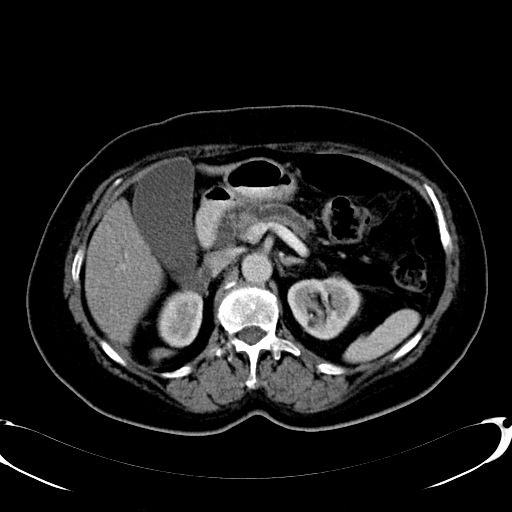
Contrast-enhanced CT, axial slice, soft-tissue window (W 300, L 70).
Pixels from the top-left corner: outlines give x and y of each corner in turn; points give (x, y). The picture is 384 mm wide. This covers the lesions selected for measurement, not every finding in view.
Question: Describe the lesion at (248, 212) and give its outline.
Answer: Mass in the head of the pancreas, 2.5 cm in long axis, averaging 50 HU; <outline>231 206 252 206 256 208 257 210 258 222 238 234 234 232 230 222 228 220 227 214 228 209</outline>.
Tissue diagnosis of the mass in the head of the pancreas: pancreatic ductal adenocarcinoma.